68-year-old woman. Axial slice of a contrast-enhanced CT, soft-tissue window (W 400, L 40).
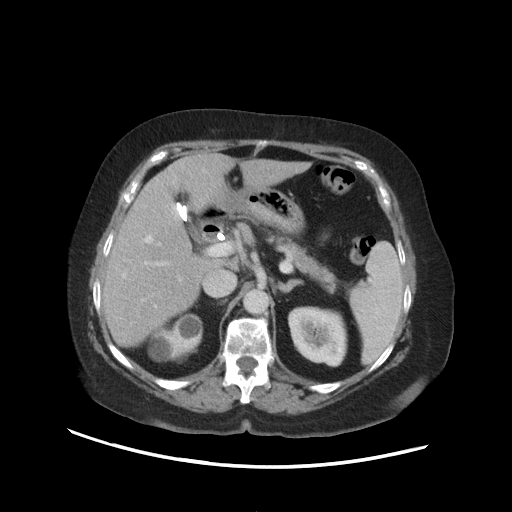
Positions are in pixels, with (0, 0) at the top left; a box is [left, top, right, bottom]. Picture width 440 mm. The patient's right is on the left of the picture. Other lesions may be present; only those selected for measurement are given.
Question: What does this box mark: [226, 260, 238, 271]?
Answer: Retroperitoneal lymph node, 0.8 cm in short axis.